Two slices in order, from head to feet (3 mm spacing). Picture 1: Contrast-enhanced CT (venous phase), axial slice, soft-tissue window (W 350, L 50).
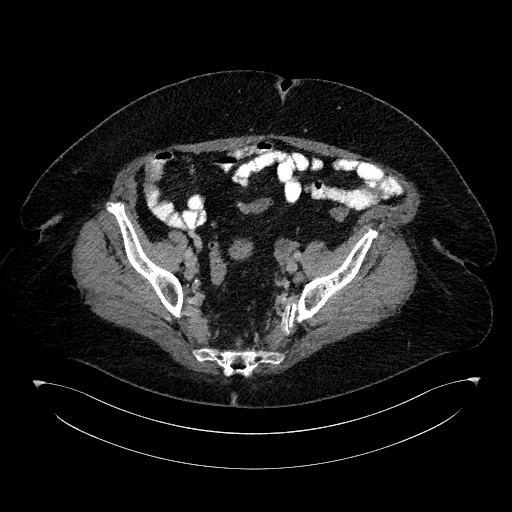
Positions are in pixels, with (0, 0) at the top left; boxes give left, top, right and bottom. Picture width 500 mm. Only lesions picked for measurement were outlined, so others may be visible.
FINDINGS:
1. Left pelvic lymph node: 16 mm in short axis, about 15 HU; <box>274 238 290 255</box>.
2. A left iliac lymph node is seen (14 × 12 mm, mean 40 HU); <box>292 271 303 283</box>.
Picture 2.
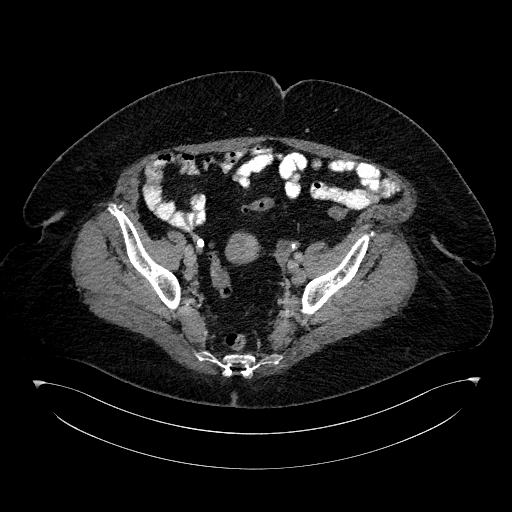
FINDINGS:
1. A left pelvic lymph node is seen (15 mm in short axis, mean 15 HU); <box>276 239 290 253</box>.
2. A left iliac lymph node is seen (12 mm in short axis, averaging 55 HU); <box>291 269 305 284</box>.